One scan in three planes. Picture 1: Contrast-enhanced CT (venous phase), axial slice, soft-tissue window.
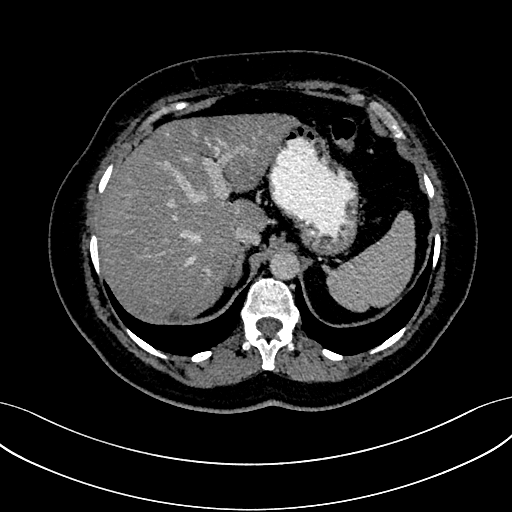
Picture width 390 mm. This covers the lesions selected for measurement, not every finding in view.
FINDINGS: Hepatic lesion: 1.9 × 1.3 cm.
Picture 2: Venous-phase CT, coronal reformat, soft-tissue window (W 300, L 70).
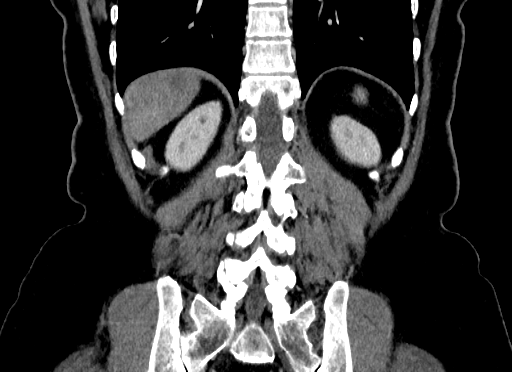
FINDINGS: A hepatic lesion is seen (1.8 × 1.5 cm).
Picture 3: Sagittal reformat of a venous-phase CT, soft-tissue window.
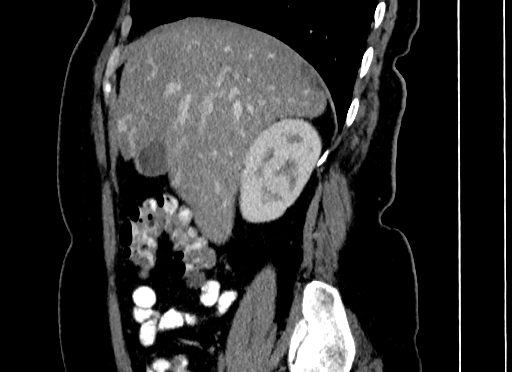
FINDINGS: The picture shows a hepatic lesion, 2.8 cm in long axis.
In three dimensions the hepatic lesion is 1.9 × 1.3 × 2.4 cm (long axis, short axis, height), with a volume near 2.7 mL.